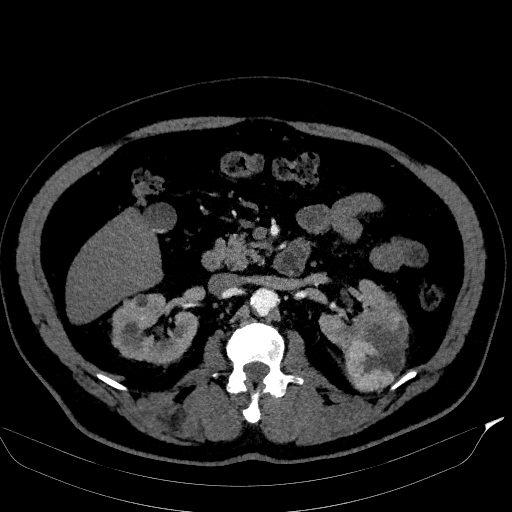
TECHNIQUE: Arterial-phase CT, axial slice, soft-tissue window.
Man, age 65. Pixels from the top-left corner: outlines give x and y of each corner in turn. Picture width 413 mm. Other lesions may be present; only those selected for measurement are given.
FINDINGS: The picture shows a tumor in the left kidney, 7.9 × 5.3 cm; <outline>384 295 396 302 406 320 408 337 404 364 388 385 379 389 362 390 349 378 342 346 343 336 373 297</outline>.
IMPRESSION: Tissue diagnosis of the tumor in the left kidney: renal cell carcinoma of the clear cell type.